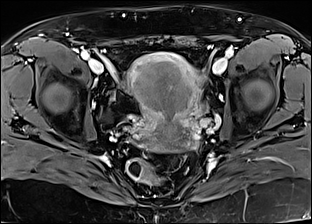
Picture 1: Axial slice of a post-contrast fat-suppressed T1-weighted MRI.
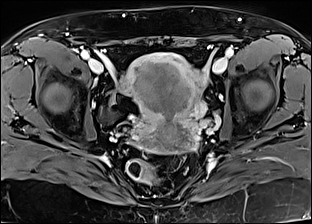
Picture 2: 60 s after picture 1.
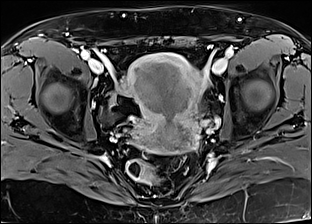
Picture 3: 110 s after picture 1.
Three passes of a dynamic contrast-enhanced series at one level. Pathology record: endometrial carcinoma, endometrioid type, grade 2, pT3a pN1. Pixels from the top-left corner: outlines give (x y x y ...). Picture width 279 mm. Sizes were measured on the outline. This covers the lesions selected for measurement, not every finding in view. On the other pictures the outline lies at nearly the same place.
- Uterus with the tumor inside it: 6.8 × 6.3 cm; outline (170 52 184 57 197 69 199 78 187 117 156 122 143 115 127 78 128 68 140 57)